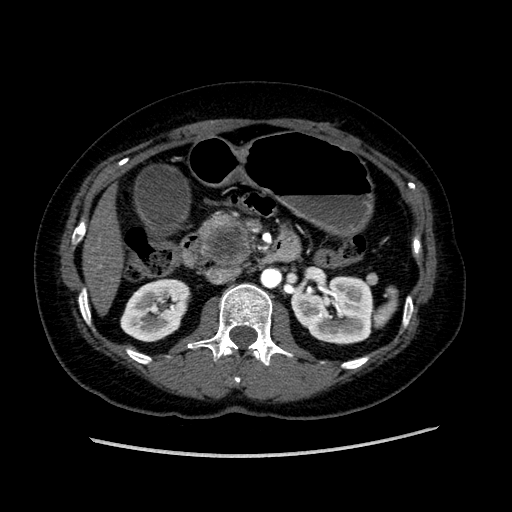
Picture 1: Axial slice of a contrast-enhanced CT, soft-tissue window (W 450, L 110). 373 mm wide.
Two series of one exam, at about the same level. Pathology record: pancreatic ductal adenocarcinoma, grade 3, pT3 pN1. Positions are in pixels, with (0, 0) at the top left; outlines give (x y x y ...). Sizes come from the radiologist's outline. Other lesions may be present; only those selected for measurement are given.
Selected for measurement:
- Mass in the head of the pancreas: 2.7 cm in long axis, mean 35 HU; outline (232 226 238 229 241 236 242 251 238 256 227 260 216 259 212 256 209 250 208 237 211 231 220 227)
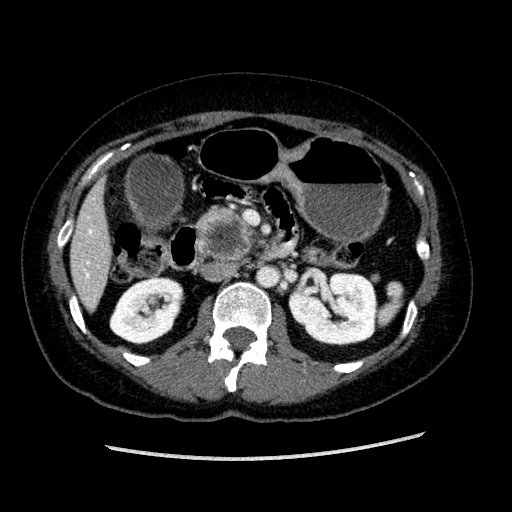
Picture 2: Venous-phase CT, axial slice, soft-tissue window (W 400, L 90). 358 mm wide.
- Mass in the head of the pancreas: 3.0 cm in long axis, averaging 30 HU; outline (236 221 240 222 247 243 247 248 230 255 215 253 209 250 206 243 207 234 210 227 217 222)
Mean attenuation of the mass in the head of the pancreas: 35 HU on picture 1 and 30 HU on picture 2 (venous phase).